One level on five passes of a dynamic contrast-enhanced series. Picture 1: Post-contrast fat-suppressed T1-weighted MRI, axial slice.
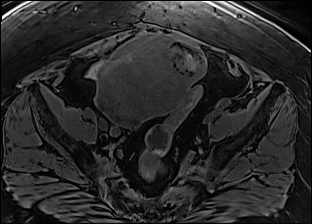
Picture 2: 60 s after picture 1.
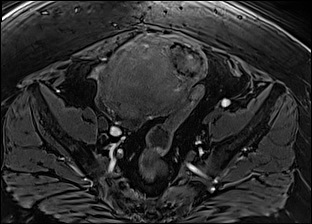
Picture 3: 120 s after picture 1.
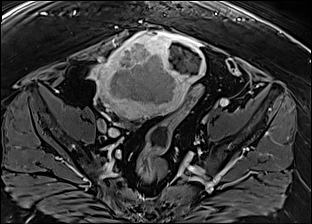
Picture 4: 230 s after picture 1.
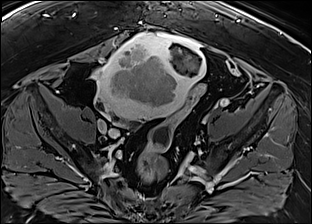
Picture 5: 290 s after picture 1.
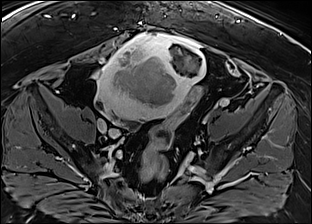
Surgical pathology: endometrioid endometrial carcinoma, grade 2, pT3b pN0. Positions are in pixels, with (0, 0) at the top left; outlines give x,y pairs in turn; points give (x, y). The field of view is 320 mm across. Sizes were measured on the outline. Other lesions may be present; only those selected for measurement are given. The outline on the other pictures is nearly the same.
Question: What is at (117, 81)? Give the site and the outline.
Answer: Uterus (wall and tumor together), 12.5 × 8.8 cm; outline (143,32,158,33,197,48,205,59,204,75,192,85,180,106,168,115,146,122,137,130,130,131,114,126,94,106,93,99,101,69,117,49).
Compared with picture 1, the uterus (wall and tumor together) has a signal of 1.2× on picture 2, 2.2× on picture 3, 2.3× on picture 4 and 2.3× on picture 5.